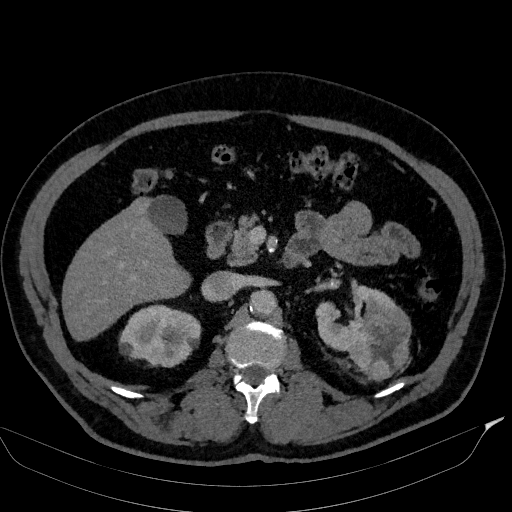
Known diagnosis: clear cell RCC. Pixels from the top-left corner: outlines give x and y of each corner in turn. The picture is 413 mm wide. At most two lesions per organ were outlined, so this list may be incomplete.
Left renal mass: 73 × 50 mm; <outline>373 290 383 292 403 310 410 327 404 363 394 373 378 380 366 378 348 352 357 301</outline>.
Venous-phase CT, axial slice, soft-tissue window.